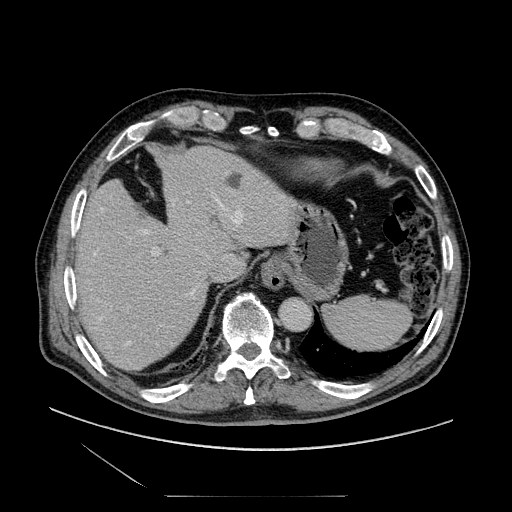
Picture 1: Axial slice of a contrast-enhanced CT (venous phase), soft-tissue window (W 350, L 50).
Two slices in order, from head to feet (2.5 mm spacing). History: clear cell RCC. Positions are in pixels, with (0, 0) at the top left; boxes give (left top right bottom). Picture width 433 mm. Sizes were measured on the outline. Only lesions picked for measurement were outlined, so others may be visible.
[{"finding": "hepatic lesion", "details": "16 × 16 mm, about 25 HU", "box": "(225 171 242 189)"}]
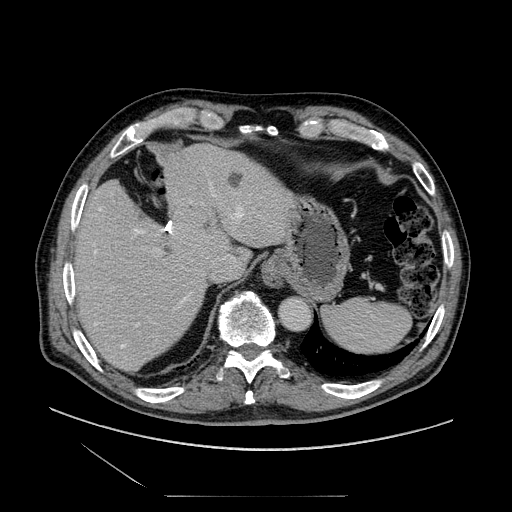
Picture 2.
[{"finding": "hepatic lesion", "details": "16 mm in long axis, about 20 HU", "box": "(227 172 243 188)"}]